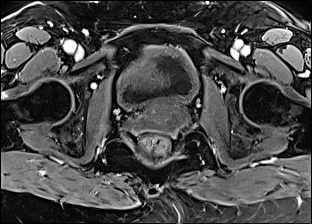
Axial slice of a post-contrast fat-suppressed T1-weighted MRI.
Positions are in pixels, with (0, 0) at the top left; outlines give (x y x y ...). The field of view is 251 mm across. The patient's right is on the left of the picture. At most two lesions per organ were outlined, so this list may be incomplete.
The edge of the uterus is seen (23 × 16 mm); outline (166 103 172 106 171 117 164 123 154 122 145 115 145 109 150 106).